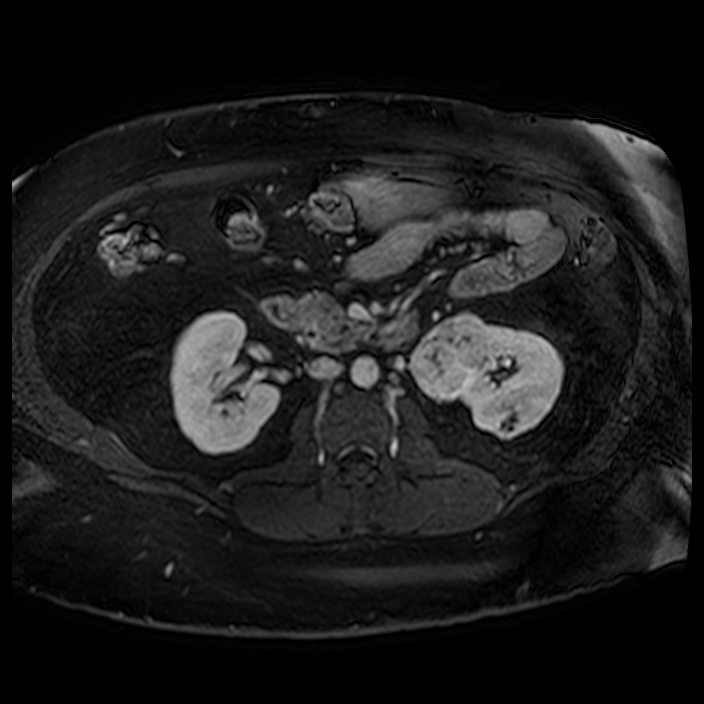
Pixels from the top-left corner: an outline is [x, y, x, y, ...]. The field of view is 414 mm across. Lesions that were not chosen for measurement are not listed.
- Tumor in the left kidney: 56 × 38 mm; outline [454, 315, 477, 315, 488, 331, 488, 347, 480, 366, 458, 393, 441, 400, 428, 397, 417, 386, 412, 371, 411, 358, 416, 346, 431, 328]
The tumor in the left kidney proved to be clear cell renal cell carcinoma.
Axial slice of a post-contrast fat-suppressed T1-weighted MRI.